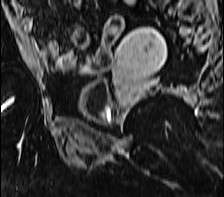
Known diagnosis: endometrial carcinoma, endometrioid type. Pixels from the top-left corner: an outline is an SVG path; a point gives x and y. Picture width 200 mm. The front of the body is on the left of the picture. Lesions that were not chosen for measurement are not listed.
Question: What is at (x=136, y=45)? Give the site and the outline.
Answer: Uterus (wall and tumor together), 5.8 × 4.3 cm; outline M137 27H153L161 34L166 47V56L162 66L150 77H142L131 84H123L116 70V50L129 31Z.
Post-contrast fat-suppressed T1-weighted MRI, sagittal reformat.